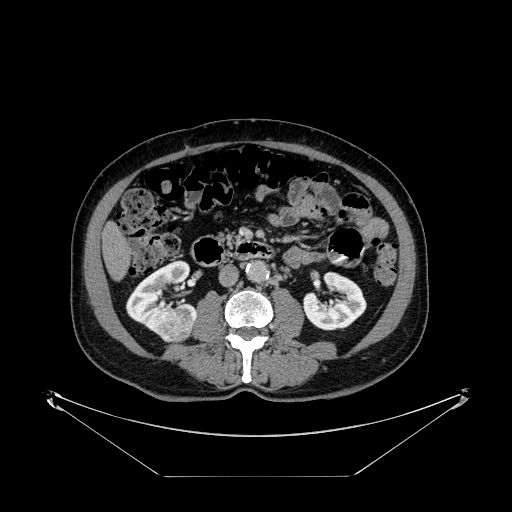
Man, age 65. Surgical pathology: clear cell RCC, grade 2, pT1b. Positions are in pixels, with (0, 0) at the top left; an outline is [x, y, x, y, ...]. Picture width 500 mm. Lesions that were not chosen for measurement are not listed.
- Right renal mass: 39 mm in long axis; outline [168, 309, 188, 316, 191, 321, 191, 327, 187, 337, 180, 340, 170, 341, 162, 338, 152, 327, 152, 321, 156, 313, 162, 310]
Contrast-enhanced CT, axial slice, soft-tissue window, mean of 5 thin slices.